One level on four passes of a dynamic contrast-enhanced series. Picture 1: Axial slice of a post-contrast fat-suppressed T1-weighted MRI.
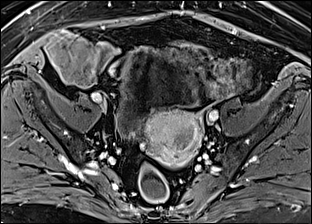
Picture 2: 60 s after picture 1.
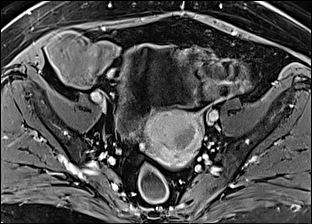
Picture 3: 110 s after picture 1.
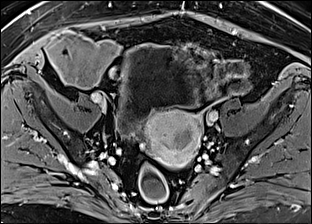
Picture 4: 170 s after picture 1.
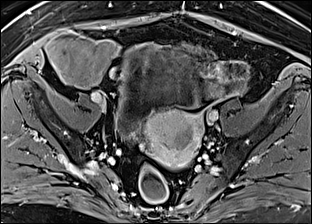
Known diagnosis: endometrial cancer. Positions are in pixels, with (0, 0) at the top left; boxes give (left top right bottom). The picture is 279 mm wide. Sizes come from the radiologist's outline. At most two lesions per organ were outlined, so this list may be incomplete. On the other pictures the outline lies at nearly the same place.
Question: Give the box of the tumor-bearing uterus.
Answer: Box (146 110 200 165), 52 × 48 mm.